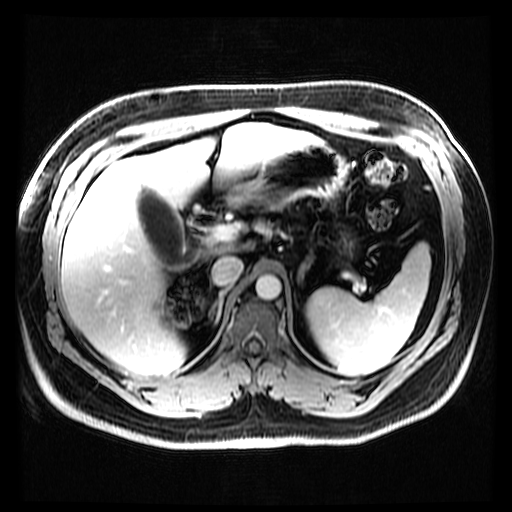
Post-contrast fat-suppressed T1-weighted MRI, axial slice.
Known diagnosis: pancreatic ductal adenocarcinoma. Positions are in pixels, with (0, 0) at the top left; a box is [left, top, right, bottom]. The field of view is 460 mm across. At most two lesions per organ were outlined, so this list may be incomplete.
Measured lesion: The edge of the retroperitoneal lymph node is seen (1.1 cm in short axis); box [242, 240, 255, 252].